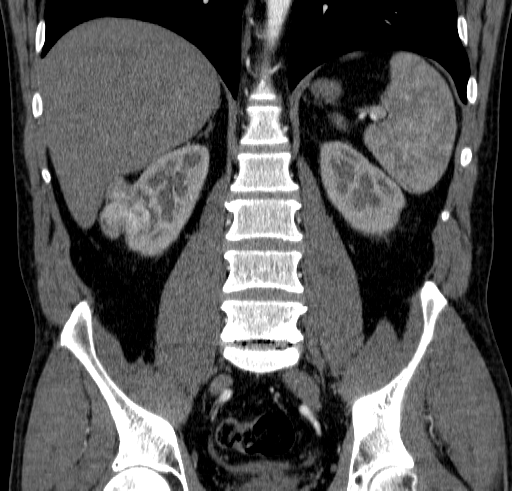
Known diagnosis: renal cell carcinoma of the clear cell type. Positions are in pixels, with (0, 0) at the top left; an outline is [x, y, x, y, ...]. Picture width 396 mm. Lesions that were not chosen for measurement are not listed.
- Tumor in the right kidney: 50 × 37 mm, mean 100 HU; outline [116, 177, 121, 177, 150, 204, 140, 216, 125, 227, 120, 236, 111, 240, 101, 228, 100, 215, 108, 184]
Coronal reformat of a contrast-enhanced CT (arterial phase), soft-tissue window (W 400, L 90).